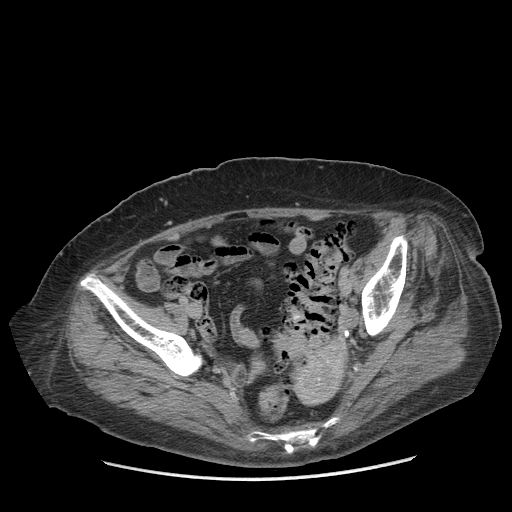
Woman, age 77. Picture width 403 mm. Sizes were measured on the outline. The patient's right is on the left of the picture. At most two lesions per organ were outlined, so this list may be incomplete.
FINDINGS: The picture shows a uterine tumor, 2.3 × 1.5 cm, averaging 80 HU.
IMPRESSION: Pathology of the uterine tumor: endometrioid adenocarcinoma of the endometrium.
Axial slice of a CT, soft-tissue window (W 400, L 40).